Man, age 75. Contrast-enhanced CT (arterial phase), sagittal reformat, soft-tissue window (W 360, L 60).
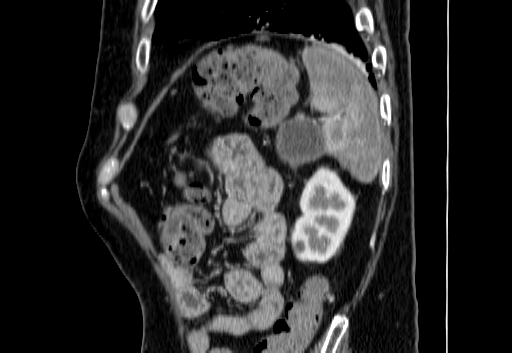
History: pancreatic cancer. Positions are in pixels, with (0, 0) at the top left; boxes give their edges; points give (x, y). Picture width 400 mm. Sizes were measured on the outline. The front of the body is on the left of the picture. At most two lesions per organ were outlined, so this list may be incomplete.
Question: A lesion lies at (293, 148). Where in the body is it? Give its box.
Answer: Pancreatic mass, 4.4 × 4.1 cm, averaging 20 HU; box (left=275, top=115, right=326, bottom=170).